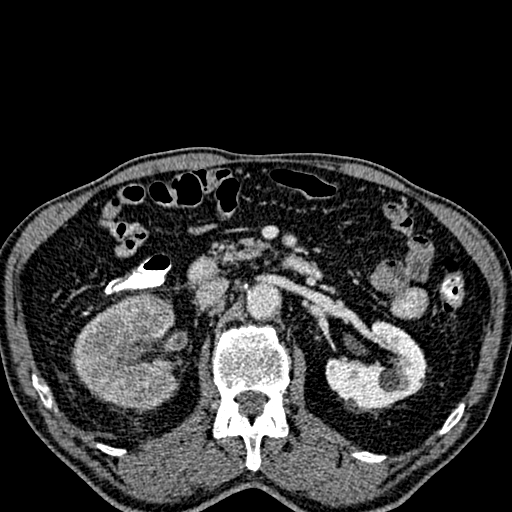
Picture 1: Axial slice of a venous-phase CT, soft-tissue window (W 360, L 60).
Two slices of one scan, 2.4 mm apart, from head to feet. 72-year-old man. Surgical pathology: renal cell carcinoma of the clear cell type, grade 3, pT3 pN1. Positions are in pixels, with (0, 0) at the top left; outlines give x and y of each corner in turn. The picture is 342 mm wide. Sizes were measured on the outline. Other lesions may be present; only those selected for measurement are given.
The picture shows the outlined region in the right kidney, 79 mm in long axis, mean 90 HU; <outline>137 296 153 296 170 304 174 320 164 334 133 343 128 361 133 365 148 363 164 368 173 376 175 388 171 396 153 406 123 406 102 399 87 388 77 371 73 354 75 341 84 326 110 306</outline>.
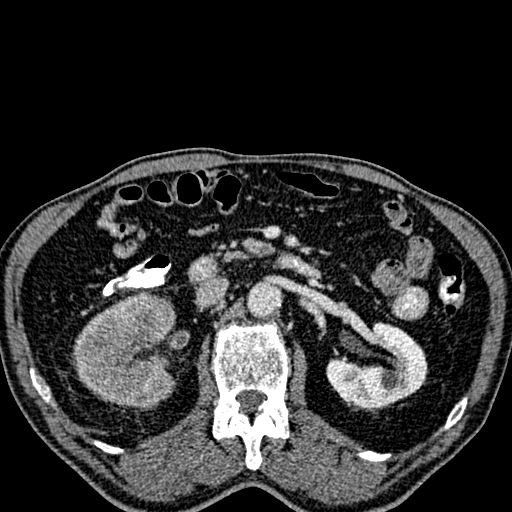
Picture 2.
The picture shows the outlined region in the right kidney, 79 mm in long axis, averaging 85 HU; <outline>140 295 161 297 166 299 173 312 172 328 160 341 137 349 134 357 155 365 169 376 170 394 147 405 127 405 107 400 90 390 77 370 74 356 75 343 82 330 97 315 121 301</outline>.